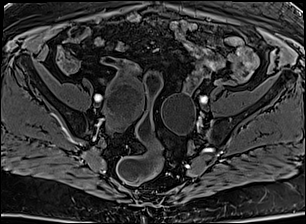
Picture 1: Post-contrast fat-suppressed T1-weighted MRI, axial slice.
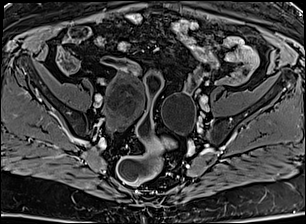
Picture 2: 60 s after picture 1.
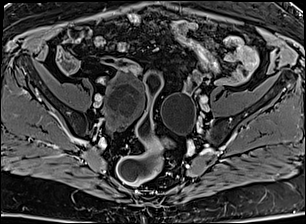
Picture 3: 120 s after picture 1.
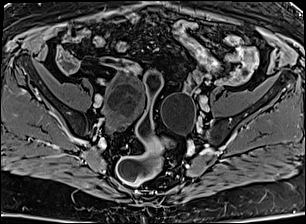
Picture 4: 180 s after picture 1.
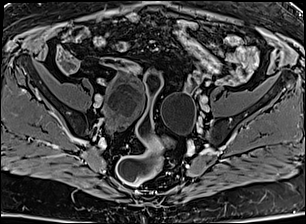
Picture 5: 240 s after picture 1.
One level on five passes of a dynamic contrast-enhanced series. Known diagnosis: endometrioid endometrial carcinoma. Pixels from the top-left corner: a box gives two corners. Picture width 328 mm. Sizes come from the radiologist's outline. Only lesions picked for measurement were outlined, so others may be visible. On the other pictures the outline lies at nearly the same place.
| Finding | Details | Position |
|---|---|---|
| Right ovarian mass | 69 mm in long axis | box x1=102 y1=72 x2=145 y2=133 |
| Lesion in the left ovary | 47 × 37 mm | box x1=161 y1=92 x2=195 y2=134 |
Compared with picture 1, the right ovarian mass has a signal of 1.1× on picture 2, 1.1× on picture 3, 1.1× on picture 4 and 1.2× on picture 5.